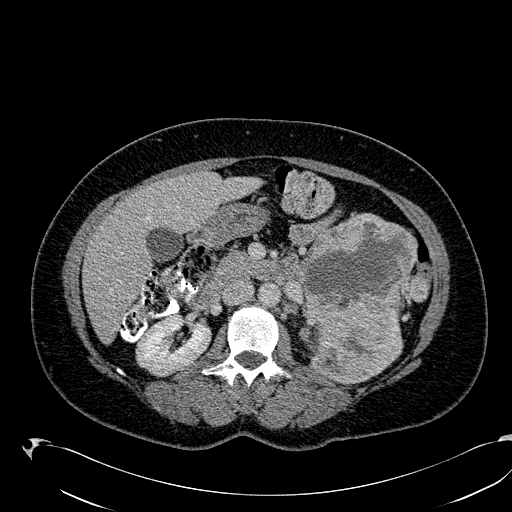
Picture 1: CT, axial slice, soft-tissue window (W 360, L 60).
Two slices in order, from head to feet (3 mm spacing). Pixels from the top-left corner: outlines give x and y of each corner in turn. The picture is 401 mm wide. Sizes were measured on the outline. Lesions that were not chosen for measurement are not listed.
The picture shows the edge of the tumor thrombus in the left renal vein, 21 mm in long axis; <outline>284 282 298 282 296 288 302 301 297 301 291 297 284 286</outline>. Mass in the left kidney: 132 × 85 mm, averaging 70 HU; <outline>357 214 368 214 401 225 413 236 417 247 416 257 400 288 397 311 402 342 400 352 379 372 354 381 339 368 319 336 308 313 298 268 320 232</outline>.
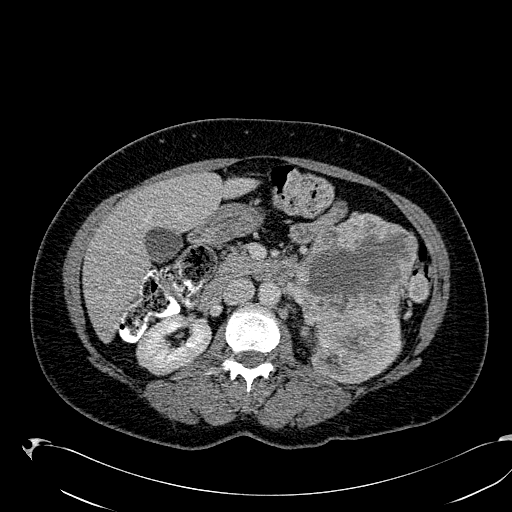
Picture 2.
A mass in the left kidney is seen (131 × 85 mm, mean 65 HU); <outline>371 213 408 231 417 244 415 257 399 289 397 320 401 340 400 350 397 357 381 371 363 379 354 379 338 366 332 353 320 341 316 324 307 313 296 274 298 266 322 231 355 215</outline>.
The mass in the left kidney proved to be renal cell carcinoma of the clear cell type.